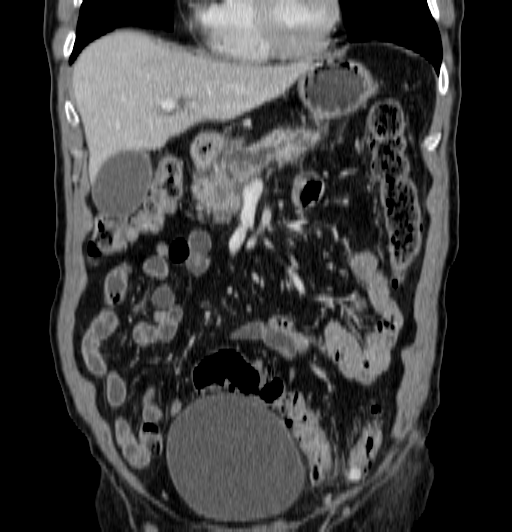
CT, coronal reformat, soft-tissue window.
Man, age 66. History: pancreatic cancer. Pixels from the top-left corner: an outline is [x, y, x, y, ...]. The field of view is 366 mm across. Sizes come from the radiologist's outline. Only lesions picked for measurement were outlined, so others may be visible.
- Outlined region in the pancreas: 4.9 × 3.4 cm; outline [220, 158, 234, 158, 247, 162, 239, 169, 241, 205, 233, 223, 216, 223, 202, 205, 197, 191, 206, 181, 208, 172, 216, 170]